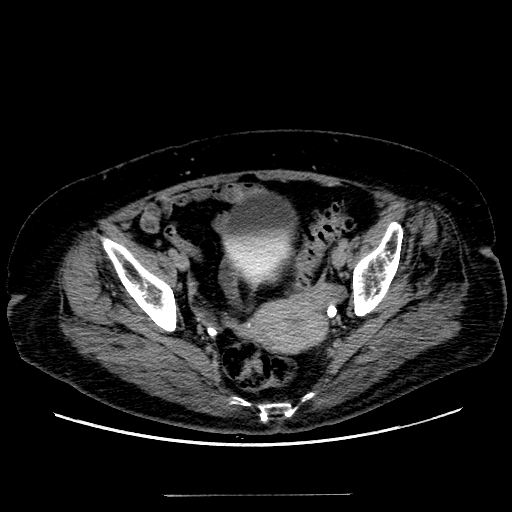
Contrast-enhanced CT, axial slice, soft-tissue window (W 300, L 70).
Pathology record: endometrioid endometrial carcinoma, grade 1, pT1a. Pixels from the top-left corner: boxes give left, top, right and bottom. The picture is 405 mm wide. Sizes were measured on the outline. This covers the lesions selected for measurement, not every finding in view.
Measured lesion: Uterine tumor: 23 × 17 mm, averaging 80 HU; <box>282 311 308 332</box>.